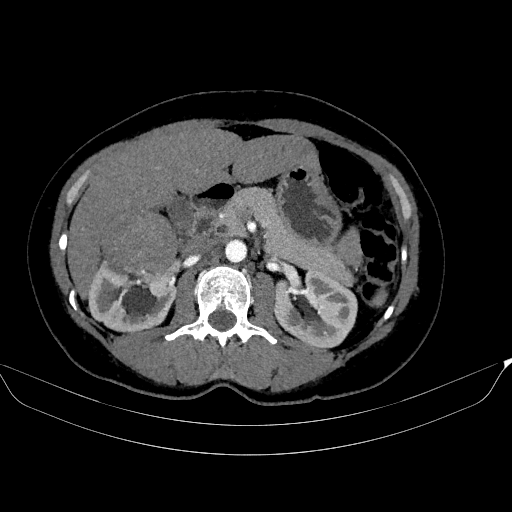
Picture 1: Axial slice of a contrast-enhanced CT (arterial phase), soft-tissue window (W 300, L 70).
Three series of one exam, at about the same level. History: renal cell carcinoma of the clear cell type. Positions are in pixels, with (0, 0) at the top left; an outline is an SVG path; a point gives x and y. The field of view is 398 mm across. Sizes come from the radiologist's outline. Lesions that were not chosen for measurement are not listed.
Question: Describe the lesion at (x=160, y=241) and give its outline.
Answer: Tumor in the right kidney, 60 × 51 mm, averaging 55 HU; outline M136 209L150 211L166 218L178 242L173 262L164 271L153 274H137L115 267L105 257L102 243L103 231L108 221L124 211Z.
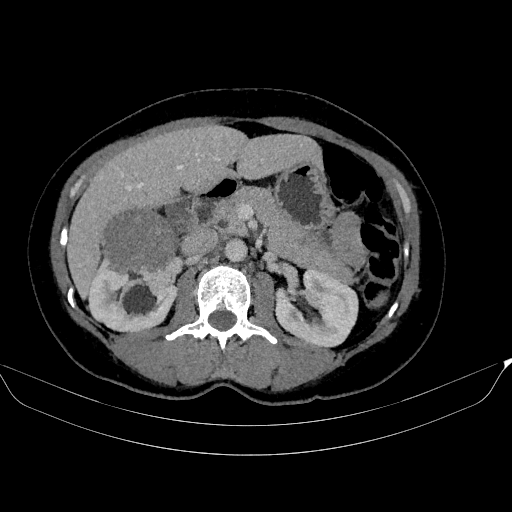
Picture 2: Contrast-enhanced CT (venous phase), axial slice, soft-tissue window (W 300, L 70).
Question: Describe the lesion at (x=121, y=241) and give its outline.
Answer: Tumor in the right kidney, 60 mm in long axis, mean 55 HU; outline M138 207L149 209L163 216L169 223L175 238V251L168 265L156 270L143 271L119 269L109 265L102 246V232L105 222L112 213L122 209Z.
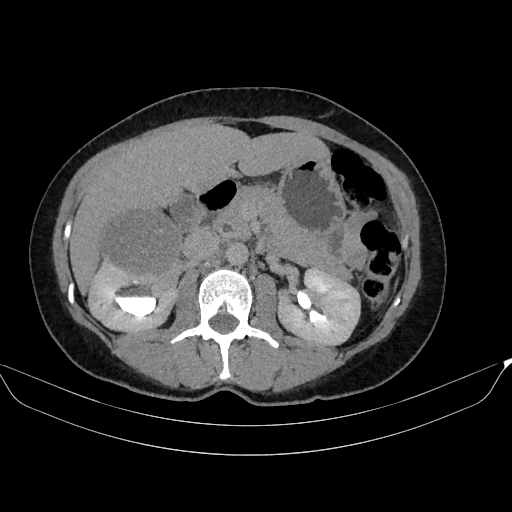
Picture 3: Axial slice of a contrast-enhanced CT (delayed phase), soft-tissue window (W 350, L 50).
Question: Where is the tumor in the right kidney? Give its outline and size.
Answer: Outline M139 206L155 209L174 221L180 234L181 245L177 261L165 276L152 279L133 277L118 271L105 261L100 248V237L106 221L112 214L124 208Z, 64 × 56 mm, averaging 45 HU.
The tumor in the right kidney measures 55 HU on picture 1 (arterial phase), 55 HU on picture 2 (venous phase) and 45 HU on picture 3 (delayed phase).